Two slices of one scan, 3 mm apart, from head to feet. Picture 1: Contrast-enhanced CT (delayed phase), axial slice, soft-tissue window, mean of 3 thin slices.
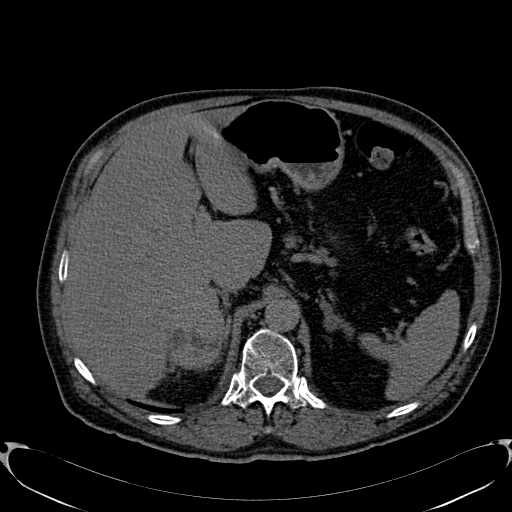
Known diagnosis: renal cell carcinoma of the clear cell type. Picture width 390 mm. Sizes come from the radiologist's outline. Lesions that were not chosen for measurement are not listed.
Mass in the right kidney: 63 mm in long axis.
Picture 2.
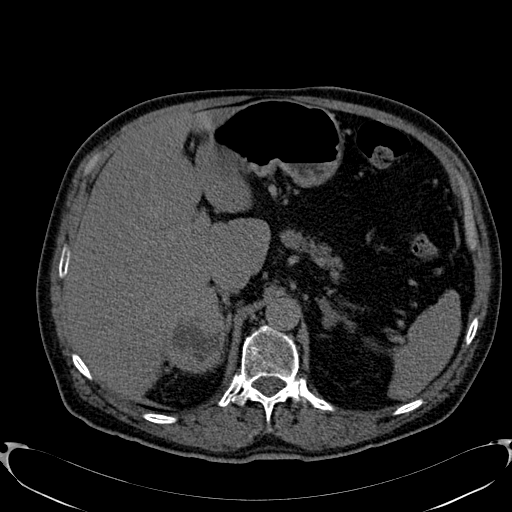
A mass in the right kidney is seen (66 mm in long axis).